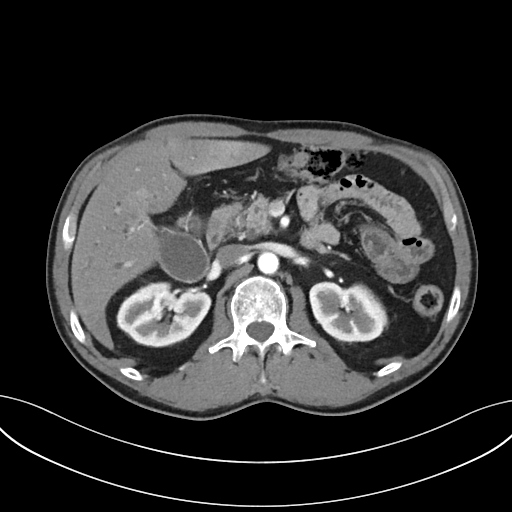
TECHNIQUE: Axial slice of a contrast-enhanced CT, soft-tissue window (W 400, L 50).
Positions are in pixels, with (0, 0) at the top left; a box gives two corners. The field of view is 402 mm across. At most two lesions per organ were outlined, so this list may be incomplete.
FINDINGS: A mass in the head of the pancreas is seen (1.4 × 1.2 cm, mean 85 HU); box x1=253 y1=219 x2=270 y2=234.
IMPRESSION: Tissue diagnosis of the mass in the head of the pancreas: ductal adenocarcinoma of the pancreas.